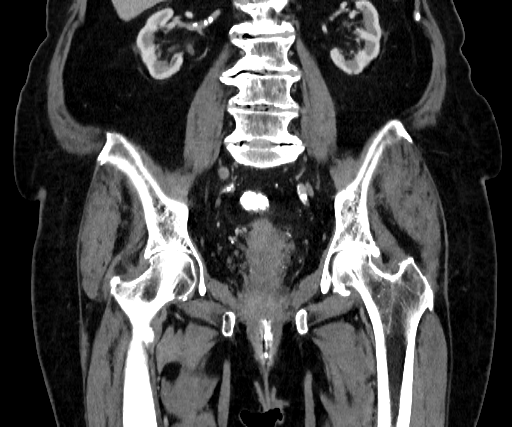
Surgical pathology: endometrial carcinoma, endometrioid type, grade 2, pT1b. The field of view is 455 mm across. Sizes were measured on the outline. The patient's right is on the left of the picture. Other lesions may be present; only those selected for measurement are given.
- Uterus (wall and tumor together): 58 × 38 mm, averaging 50 HU
Venous-phase CT, coronal reformat, soft-tissue window (W 360, L 60).